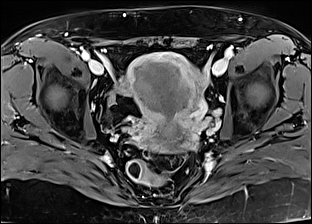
Picture 1: Post-contrast fat-suppressed T1-weighted MRI, axial slice. 279 mm wide.
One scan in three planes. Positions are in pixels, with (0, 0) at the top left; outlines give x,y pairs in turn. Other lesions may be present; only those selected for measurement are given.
FINDINGS: Uterus (wall and tumor together): 69 × 62 mm; outline (173,52,182,54,197,69,195,99,184,118,168,122,152,120,145,116,134,98,126,74,133,59,146,54).
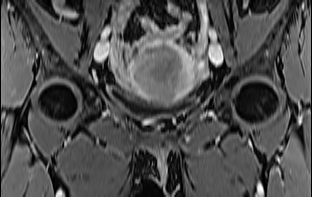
Picture 2: Post-contrast fat-suppressed T1-weighted MRI, coronal reformat. 279 mm wide.
FINDINGS: The picture shows the uterus (wall and tumor together), 66 × 61 mm; outline (147,38,173,38,191,56,194,63,194,77,198,80,173,106,149,104,129,89,131,83,126,81,125,77,129,74,127,65,140,49,140,43).
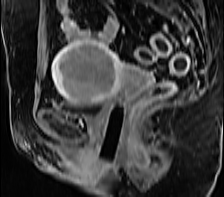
Picture 3: Post-contrast fat-suppressed T1-weighted MRI, sagittal reformat. 200 mm wide.
FINDINGS: The uterus (wall and tumor together) is seen (66 × 64 mm); outline (69,38,97,38,105,46,115,52,123,64,118,71,122,83,117,93,91,106,75,106,59,93,52,77,52,64,56,54,65,46).
In three dimensions the uterus (wall and tumor together) is 69 × 63 × 62 mm (long axis, short axis, height), with a volume near 130 mL.
IMPRESSION: The tumor in the uterus proved to be endometrioid endometrial carcinoma.